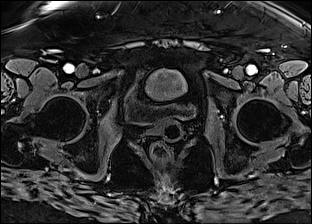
Picture 1: Axial slice of a fat-suppressed T1-weighted MRI.
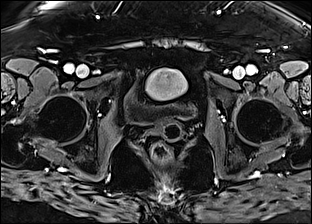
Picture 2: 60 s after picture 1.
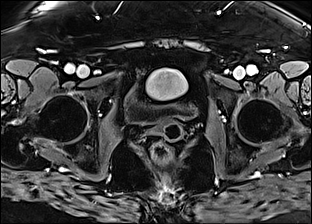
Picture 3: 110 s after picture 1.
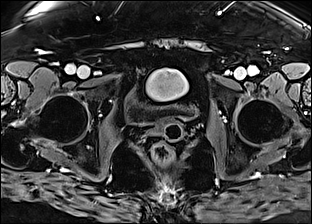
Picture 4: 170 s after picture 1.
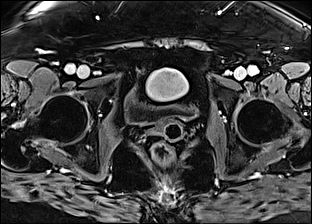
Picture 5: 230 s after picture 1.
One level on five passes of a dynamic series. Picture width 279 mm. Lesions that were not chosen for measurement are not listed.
FINDINGS: Uterus: 3.9 × 3.0 cm.
Compared with picture 1, the uterus has a signal of 1.7× on picture 2, 1.8× on picture 3, 1.8× on picture 4 and 1.9× on picture 5.